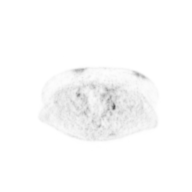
Picture 1: PET, axial slice, inverted gray scale from SUV 0 to 10.
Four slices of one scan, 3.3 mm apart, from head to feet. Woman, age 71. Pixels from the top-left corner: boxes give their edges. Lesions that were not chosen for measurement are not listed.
- Pelvic lymph node: mean SUV about 4; box (left=111, top=104, right=115, bottom=110)
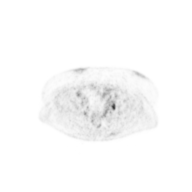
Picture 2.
- Pelvic lymph node: mean SUV about 5; box (left=111, top=103, right=115, bottom=110)
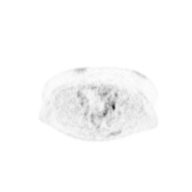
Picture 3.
- Pelvic lymph node: mean SUV about 6; box (left=112, top=105, right=115, bottom=110)
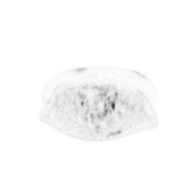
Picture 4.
- Pelvic lymph node: mean SUV about 6; box (left=111, top=102, right=114, bottom=109)